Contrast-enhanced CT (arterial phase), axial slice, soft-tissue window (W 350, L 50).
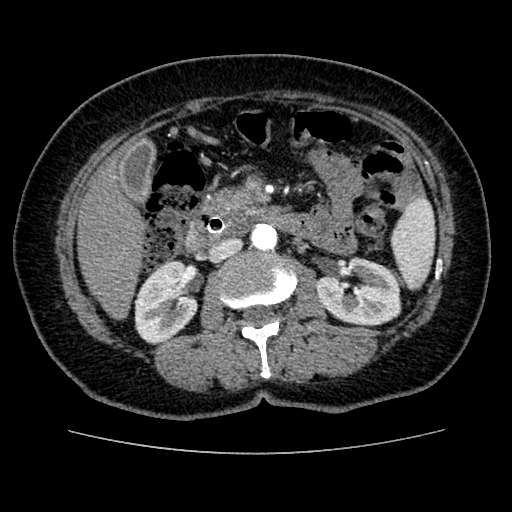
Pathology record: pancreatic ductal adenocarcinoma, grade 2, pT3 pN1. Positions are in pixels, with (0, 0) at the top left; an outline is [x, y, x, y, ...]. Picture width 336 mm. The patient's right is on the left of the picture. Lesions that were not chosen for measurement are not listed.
[{"finding": "mass in the head of the pancreas", "details": "1.9 × 1.7 cm, averaging 45 HU", "outline": "[238, 211, 248, 212, 250, 213, 252, 215, 253, 220, 252, 226, 249, 232, 239, 236, 234, 236, 231, 235, 226, 224, 226, 219, 227, 216, 231, 213]"}]